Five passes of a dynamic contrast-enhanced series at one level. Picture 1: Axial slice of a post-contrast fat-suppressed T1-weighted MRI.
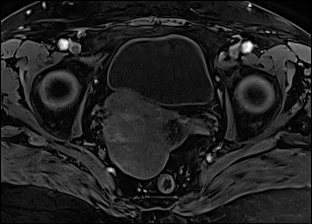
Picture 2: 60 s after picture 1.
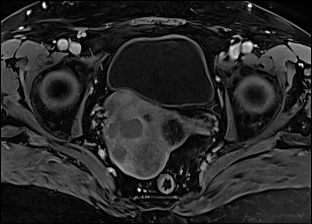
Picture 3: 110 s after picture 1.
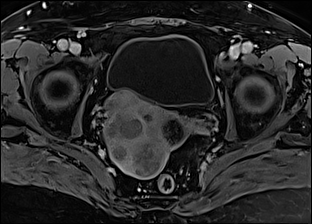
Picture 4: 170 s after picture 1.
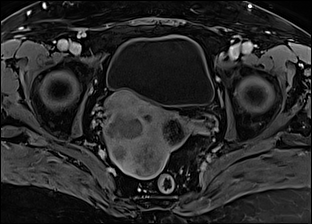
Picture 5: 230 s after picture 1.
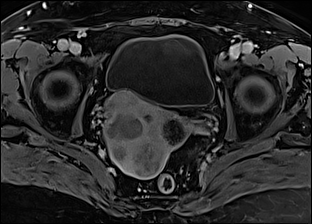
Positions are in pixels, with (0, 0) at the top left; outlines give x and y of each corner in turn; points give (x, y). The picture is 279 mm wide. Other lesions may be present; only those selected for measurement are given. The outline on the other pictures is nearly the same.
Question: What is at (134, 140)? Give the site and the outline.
Answer: Tumor-bearing uterus, 8.4 × 7.9 cm; <outline>121 90 129 91 148 103 187 118 191 126 190 133 182 145 171 151 160 173 149 179 139 179 123 172 111 162 107 152 102 131 104 104 108 96</outline>.
Compared with picture 1, the tumor-bearing uterus has a signal of 1.5× on picture 2, 1.6× on picture 3, 1.6× on picture 4 and 1.6× on picture 5.
Tissue diagnosis of the tumor in the uterus: endometrioid adenocarcinoma of the endometrium.